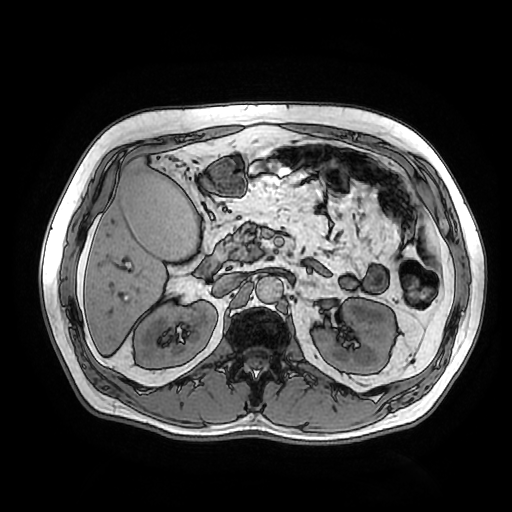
Opposed-phase T1-weighted MRI, axial slice.
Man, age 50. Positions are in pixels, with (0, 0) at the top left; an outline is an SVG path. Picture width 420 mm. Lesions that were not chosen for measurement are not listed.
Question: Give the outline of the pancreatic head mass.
Answer: Outline M257 242L259 257L256 260L248 263L233 262L230 261V256L233 249L244 243Z, 27 × 17 mm.
The pancreatic head mass proved to be ductal adenocarcinoma of the pancreas.